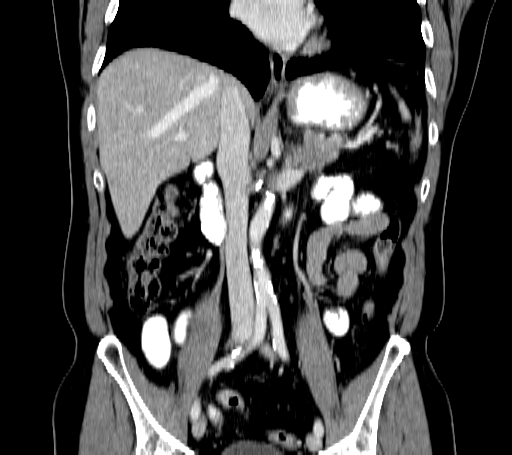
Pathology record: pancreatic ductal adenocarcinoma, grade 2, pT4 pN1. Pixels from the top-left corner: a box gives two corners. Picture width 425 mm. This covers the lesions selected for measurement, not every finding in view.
[{"finding": "tumor in the pancreas", "details": "35 × 30 mm", "box": "x1=297 y1=137 x2=338 y2=172"}]
Coronal reformat of a CT, soft-tissue window.